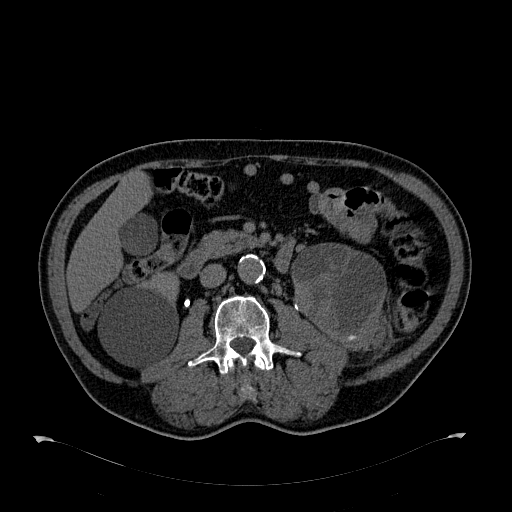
Picture 1: Axial slice of a delayed-phase CT, soft-tissue window (W 450, L 110), mean of 3 thin slices.
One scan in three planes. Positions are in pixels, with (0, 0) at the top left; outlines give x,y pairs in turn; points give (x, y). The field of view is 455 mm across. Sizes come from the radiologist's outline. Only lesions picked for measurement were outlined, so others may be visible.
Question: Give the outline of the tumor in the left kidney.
Answer: Outline (338,242,351,245,372,255,382,269,388,287,380,308,377,339,365,352,353,353,336,342,300,310,293,298,293,261,296,255,318,243), 106 mm in long axis.
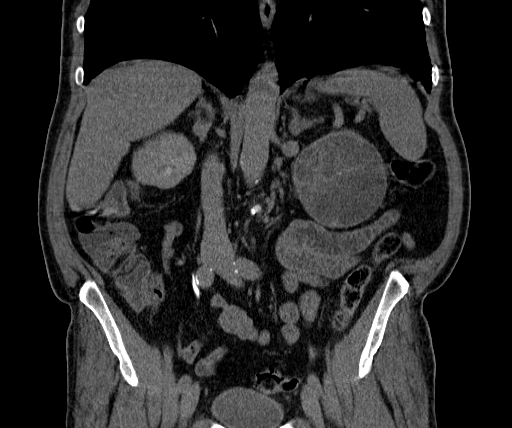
Picture 2: Coronal reformat of a delayed-phase CT, soft-tissue window.
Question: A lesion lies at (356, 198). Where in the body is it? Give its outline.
Answer: Tumor in the left kidney, 88 × 85 mm; outline (330,132,349,132,368,141,388,168,383,198,377,211,347,228,329,228,312,219,300,201,291,169,302,149).
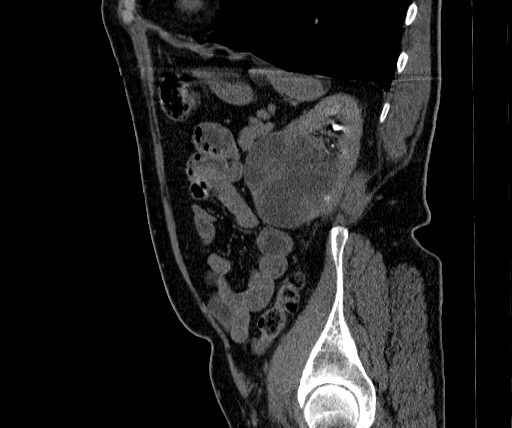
Picture 3: Contrast-enhanced CT (delayed phase), sagittal reformat, soft-tissue window (W 450, L 110).
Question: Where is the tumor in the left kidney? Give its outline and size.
Answer: Outline (274,132,288,132,323,146,343,168,347,180,338,202,329,213,291,228,278,228,263,220,241,173,240,169,251,145,262,137), 96 × 86 mm.
Over the whole scan the tumor in the left kidney measures 106 × 80 × 86 mm (long axis, short axis, height), about 330 mL.
Tissue diagnosis of the tumor in the left kidney: clear cell renal cell carcinoma.